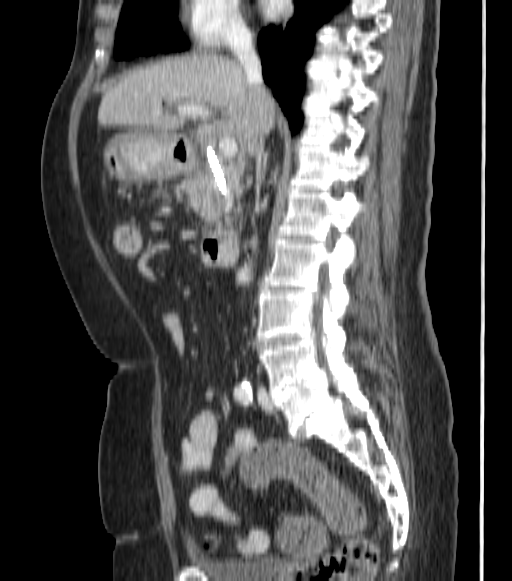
Sagittal reformat of a contrast-enhanced CT, soft-tissue window (W 400, L 40).
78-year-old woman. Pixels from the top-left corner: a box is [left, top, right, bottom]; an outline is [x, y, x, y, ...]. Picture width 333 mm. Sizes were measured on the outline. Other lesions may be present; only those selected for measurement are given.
- Perihepatic lymph node (no. 1): 14 × 9 mm, about 95 HU; outline [238, 161, 245, 162, 246, 164, 239, 178, 236, 179, 228, 173, 232, 169, 234, 162]
- Outer part of the perihepatic lymph node (no. 2): 5 mm in short axis; box [236, 152, 243, 160]